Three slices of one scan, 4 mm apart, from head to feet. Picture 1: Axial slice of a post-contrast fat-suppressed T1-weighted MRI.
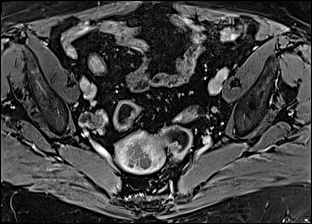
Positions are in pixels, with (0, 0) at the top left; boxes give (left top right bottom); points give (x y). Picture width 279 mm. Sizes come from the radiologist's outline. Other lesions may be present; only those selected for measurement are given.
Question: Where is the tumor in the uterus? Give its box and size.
Answer: Box (120 137 154 170), 3.2 cm in long axis.
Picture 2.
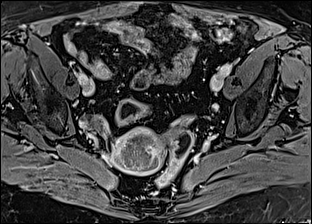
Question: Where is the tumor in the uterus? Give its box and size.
Answer: Box (115 131 158 171), 4.1 cm in long axis.
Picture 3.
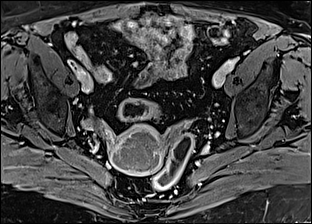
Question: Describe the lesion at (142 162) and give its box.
Answer: Tumor in the uterus, 4.3 cm in long axis; box (113 128 159 172).
The tumor in the uterus proved to be endometrial carcinoma, endometrioid type.